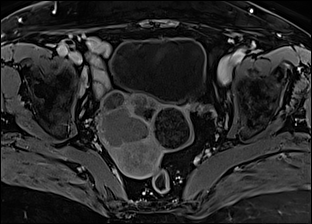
Picture 1: Axial slice of a post-contrast fat-suppressed T1-weighted MRI. 279 mm wide.
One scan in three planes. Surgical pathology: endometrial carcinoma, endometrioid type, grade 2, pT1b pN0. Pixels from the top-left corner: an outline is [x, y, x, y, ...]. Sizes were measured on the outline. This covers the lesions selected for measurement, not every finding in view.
The uterus (wall and tumor together) is seen (92 × 75 mm); outline [113, 90, 142, 93, 164, 104, 188, 108, 194, 137, 187, 146, 164, 154, 159, 169, 149, 177, 133, 178, 119, 171, 100, 142, 95, 125, 95, 114, 101, 98].
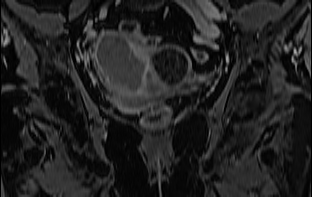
Picture 2: Coronal reformat of a post-contrast fat-suppressed T1-weighted MRI. 279 mm wide.
The uterus (wall and tumor together) is seen (93 × 63 mm); outline [104, 31, 129, 34, 142, 47, 182, 47, 190, 58, 191, 79, 179, 93, 165, 99, 164, 102, 149, 111, 122, 113, 114, 107, 111, 99, 114, 96, 104, 84, 104, 76, 95, 68, 93, 47].
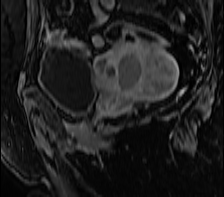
Picture 3: Sagittal reformat of a post-contrast fat-suppressed T1-weighted MRI. 200 mm wide.
Uterus (wall and tumor together): 85 × 66 mm; outline [120, 40, 144, 43, 150, 49, 164, 49, 173, 56, 178, 67, 178, 81, 169, 97, 153, 102, 134, 102, 129, 111, 119, 115, 97, 113, 96, 104, 99, 94, 93, 72, 95, 56].
Over the whole scan the uterus (wall and tumor together) measures 92 × 75 mm across and 76 mm from top to bottom, about 210 mL.